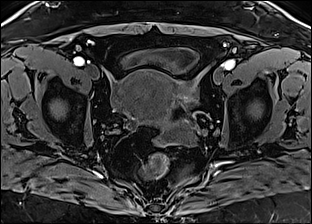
Picture 1: Axial slice of a fat-suppressed T1-weighted MRI.
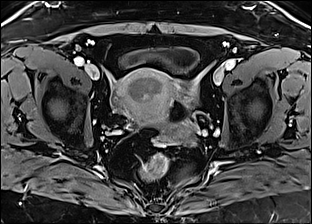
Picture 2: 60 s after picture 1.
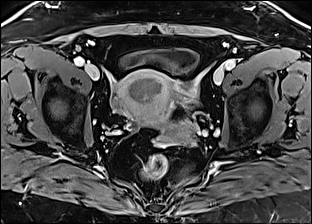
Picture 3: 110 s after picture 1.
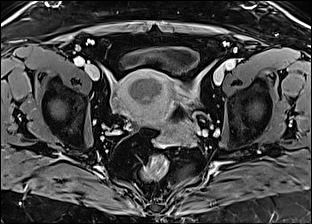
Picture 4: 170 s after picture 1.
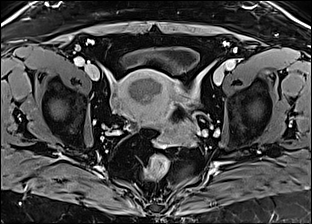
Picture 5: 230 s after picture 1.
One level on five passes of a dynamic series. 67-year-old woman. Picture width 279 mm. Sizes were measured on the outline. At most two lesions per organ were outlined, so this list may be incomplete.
- Tumor-bearing uterus: 52 mm in long axis
Compared with picture 1, the tumor-bearing uterus has a signal of 1.8× on picture 2, 1.9× on picture 3, 1.9× on picture 4 and 1.9× on picture 5.
Pathology of the tumor in the uterus: endometrioid endometrial carcinoma.